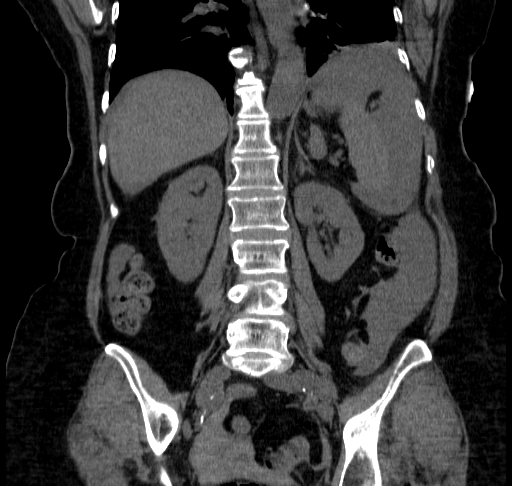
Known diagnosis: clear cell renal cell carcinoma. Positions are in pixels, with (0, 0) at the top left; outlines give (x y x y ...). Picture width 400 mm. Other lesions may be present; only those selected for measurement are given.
- Outlined region in the right kidney: outline (166 235 177 235 182 237 182 239 181 243 174 248 162 248 161 247 162 238 158 237)
Coronal reformat of a CT without IV contrast, soft-tissue window.